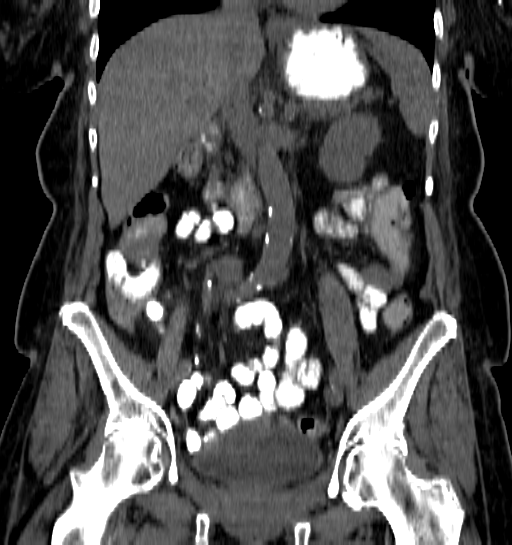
Coronal reformat of a CT, soft-tissue window.
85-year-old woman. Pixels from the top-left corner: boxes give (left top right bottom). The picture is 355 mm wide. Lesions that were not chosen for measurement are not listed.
Selected for measurement: The picture shows a right retroperitoneal lymph node, 21 mm in short axis; box (215 255 243 284).